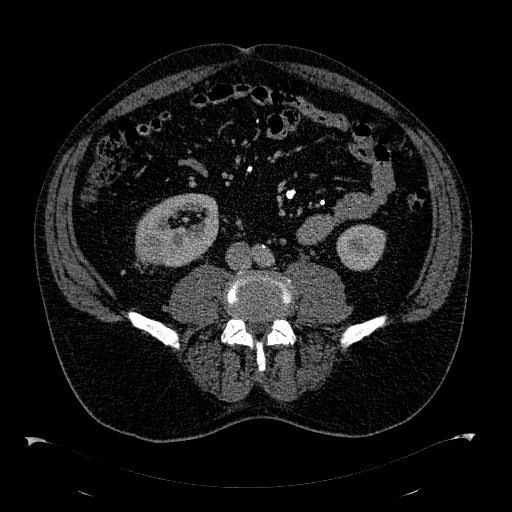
Picture 1: Axial slice of a contrast-enhanced CT, soft-tissue window.
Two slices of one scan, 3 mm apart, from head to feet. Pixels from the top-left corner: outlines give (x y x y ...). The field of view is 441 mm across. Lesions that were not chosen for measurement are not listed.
FINDINGS: The picture shows the edge of the tumor in the right kidney, 3.2 × 2.9 cm; outline (149 231 156 232 164 236 167 239 169 245 168 253 166 259 163 262 158 263 151 263 141 261 137 256 135 248 135 241 137 235 141 233).
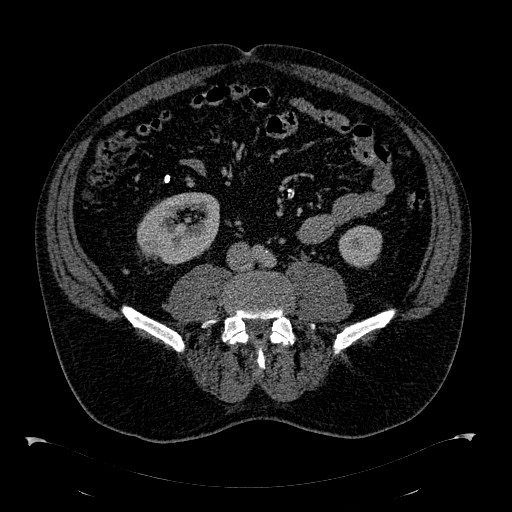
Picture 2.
FINDINGS: The outer part of the tumor in the right kidney is seen (1.9 × 1.5 cm); outline (154 239 158 240 160 243 159 250 152 255 142 254 140 248 140 243 142 240).